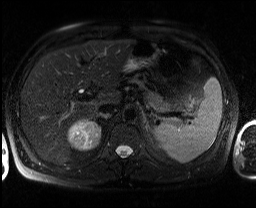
Picture 1: Fat-suppressed T2-weighted MRI, axial slice.
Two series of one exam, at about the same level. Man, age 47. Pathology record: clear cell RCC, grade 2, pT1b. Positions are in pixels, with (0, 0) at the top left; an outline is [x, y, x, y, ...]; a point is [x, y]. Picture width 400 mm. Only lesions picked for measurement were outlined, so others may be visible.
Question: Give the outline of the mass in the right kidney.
Answer: Outline [90, 120, 98, 124, 100, 129, 100, 137, 94, 147, 89, 149, 80, 150, 72, 147, 67, 143, 66, 138, 67, 129, 70, 124, 76, 121], 56 mm in long axis.
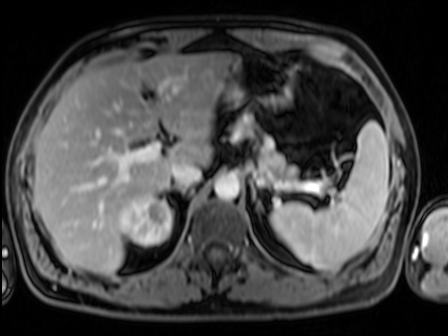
Picture 2: Post-contrast fat-suppressed T1-weighted MRI, axial slice.
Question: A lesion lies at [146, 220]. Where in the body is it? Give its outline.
Answer: Mass in the right kidney, 49 mm in long axis; outline [140, 196, 152, 196, 166, 203, 171, 210, 172, 227, 170, 234, 166, 240, 158, 244, 139, 244, 130, 240, 120, 226, 120, 213, 123, 207, 129, 201].